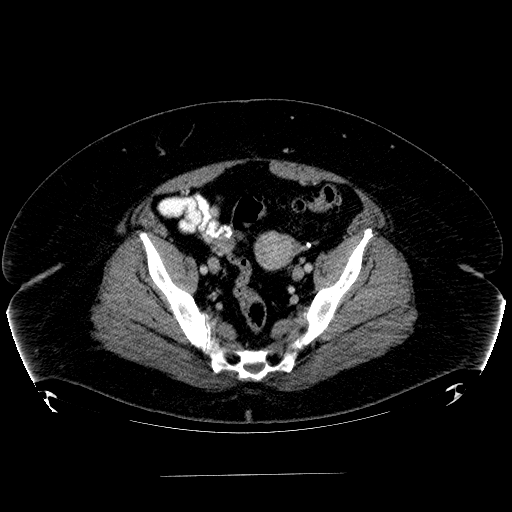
Picture 1: Axial slice of a contrast-enhanced CT, soft-tissue window (W 300, L 70).
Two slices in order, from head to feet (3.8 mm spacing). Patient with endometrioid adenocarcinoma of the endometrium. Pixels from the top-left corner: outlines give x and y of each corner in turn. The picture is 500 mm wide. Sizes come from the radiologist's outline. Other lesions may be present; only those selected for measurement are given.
FINDINGS: Edge of the outlined region in the uterus: 2.1 × 1.9 cm; <outline>270 239 279 239 285 242 286 249 278 257 272 259 269 254 267 242</outline>.
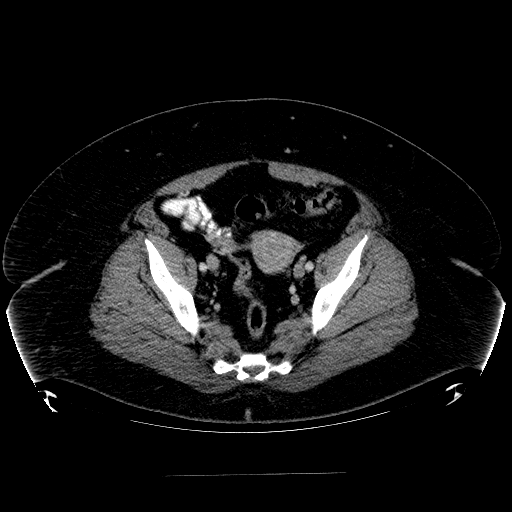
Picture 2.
FINDINGS: The picture shows the outlined region in the uterus, 2.7 × 2.5 cm, about 80 HU; <outline>267 237 277 238 287 244 286 253 273 263 267 259 261 245 262 241</outline>.